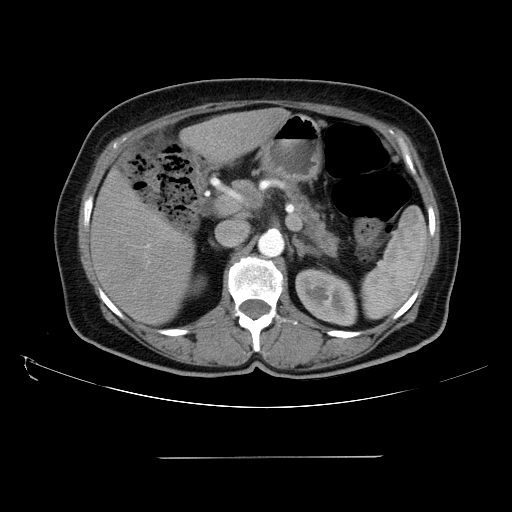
Picture 1: Axial slice of a contrast-enhanced CT, soft-tissue window (W 350, L 50).
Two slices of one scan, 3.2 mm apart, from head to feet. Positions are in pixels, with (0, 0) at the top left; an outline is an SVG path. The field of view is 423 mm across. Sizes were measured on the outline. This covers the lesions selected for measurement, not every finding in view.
FINDINGS: Mesenteric lymph node: 1.4 cm in short axis, about 60 HU; outline M248 180L252 181L261 196L262 205L255 206L248 203L244 196L232 186V181Z.
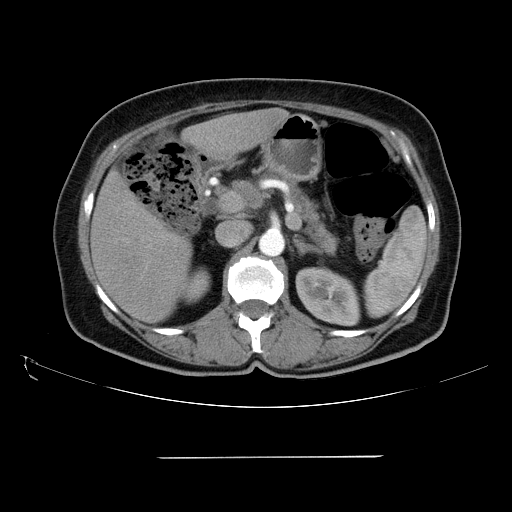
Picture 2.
FINDINGS: Mesenteric lymph node: 1.7 cm in short axis, averaging 55 HU; outline M243 179L254 184L261 195L262 202L261 206L254 209L245 206L238 194L232 188L231 180Z.